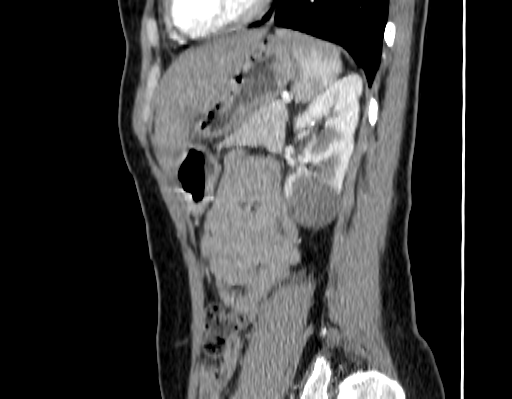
Sagittal reformat of a contrast-enhanced CT, soft-tissue window (W 350, L 50).
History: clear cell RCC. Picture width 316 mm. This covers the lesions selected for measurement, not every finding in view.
- Mass in the left kidney: 35 × 34 mm, about 45 HU